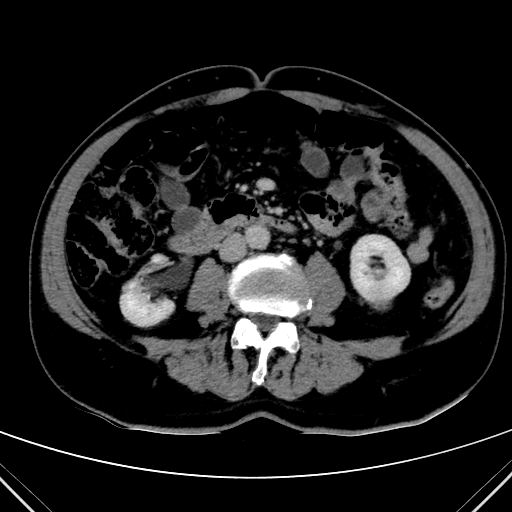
Picture 1: Axial slice of a contrast-enhanced CT, soft-tissue window (W 300, L 70), mean of 3 thin slices.
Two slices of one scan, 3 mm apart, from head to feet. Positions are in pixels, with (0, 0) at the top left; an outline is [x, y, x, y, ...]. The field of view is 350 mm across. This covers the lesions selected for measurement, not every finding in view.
Selected for measurement:
- Outer part of the left renal mass: 1.4 × 1.1 cm; outline [382, 296, 389, 300, 390, 305, 388, 309, 379, 311, 372, 309, 370, 302, 374, 297]
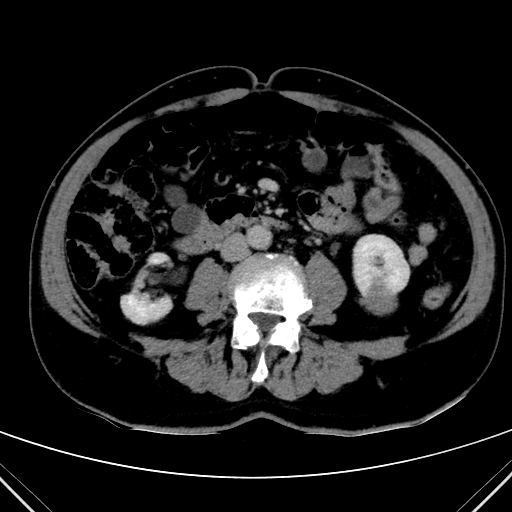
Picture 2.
- Left renal mass: 2.5 × 1.9 cm, averaging 60 HU; outline [383, 287, 395, 294, 397, 299, 397, 305, 392, 312, 385, 315, 379, 315, 370, 312, 363, 308, 362, 304, 362, 297, 371, 288]
Pathology of the left renal mass: clear cell RCC.